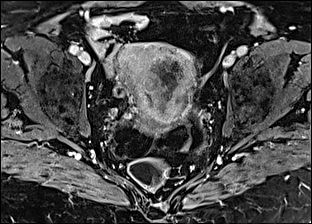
Picture 1: Post-contrast fat-suppressed T1-weighted MRI, axial slice.
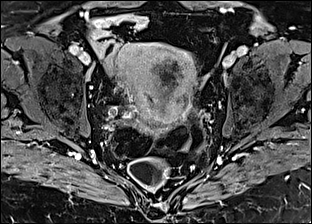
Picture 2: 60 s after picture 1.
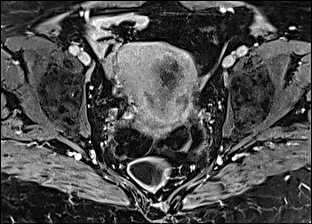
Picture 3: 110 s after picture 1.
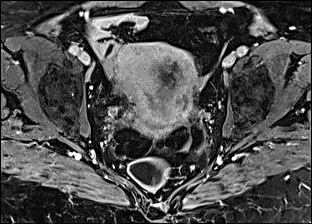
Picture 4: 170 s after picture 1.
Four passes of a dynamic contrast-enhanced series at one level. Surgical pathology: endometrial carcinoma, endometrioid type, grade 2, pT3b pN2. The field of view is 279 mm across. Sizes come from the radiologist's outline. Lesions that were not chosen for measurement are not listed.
FINDINGS: Uterus (wall and tumor together): 8.7 cm in long axis.